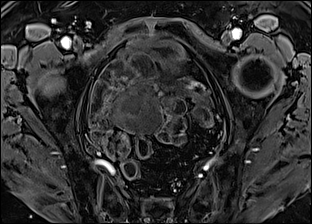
Picture 1: Oblique axial slice of a post-contrast fat-suppressed T1-weighted MRI.
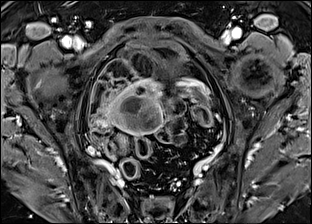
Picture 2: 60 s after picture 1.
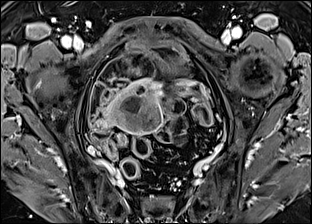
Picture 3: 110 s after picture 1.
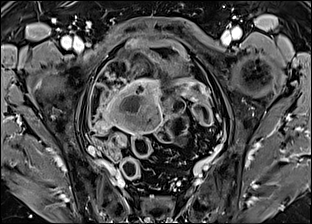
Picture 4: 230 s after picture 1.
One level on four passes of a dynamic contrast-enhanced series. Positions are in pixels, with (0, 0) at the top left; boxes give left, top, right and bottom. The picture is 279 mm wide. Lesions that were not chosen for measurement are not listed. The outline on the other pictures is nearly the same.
Uterus with the tumor inside it: 60 × 47 mm; <box>103 78 162 134</box>.
Signal of the uterus with the tumor inside it, relative to picture 1: 2.1× on picture 2, 2.1× on picture 3 and 2.2× on picture 4.
The tumor in the uterus proved to be endometrial carcinoma, endometrioid type.